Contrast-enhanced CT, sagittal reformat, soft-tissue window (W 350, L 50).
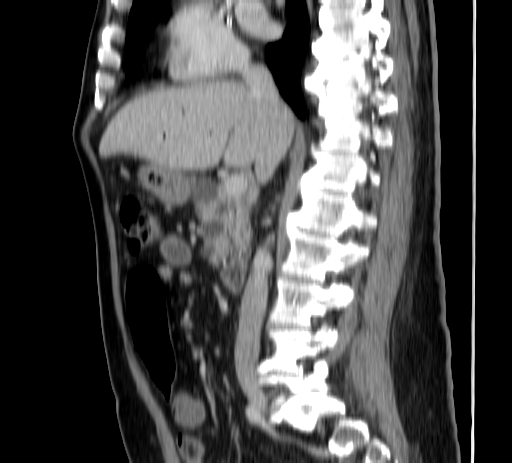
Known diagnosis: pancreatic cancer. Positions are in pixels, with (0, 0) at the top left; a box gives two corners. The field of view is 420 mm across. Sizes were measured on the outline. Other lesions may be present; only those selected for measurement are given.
FINDINGS:
1. The picture shows a mesenteric lymph node, 8 mm in short axis; box x1=181 y1=314 x2=193 y2=331.
2. Mass in the pancreas: 26 × 23 mm; box x1=193 y1=174 x2=220 y2=203.
3. Pancreatic lesion: 21 × 15 mm; box x1=201 y1=222 x2=223 y2=237.